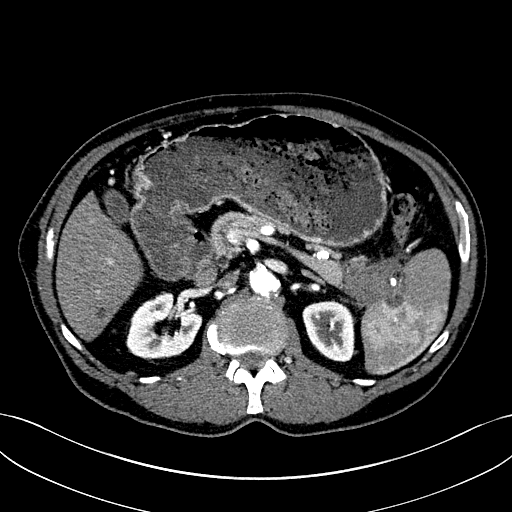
Picture 1: Axial slice of a contrast-enhanced CT (arterial phase), soft-tissue window (W 300, L 70).
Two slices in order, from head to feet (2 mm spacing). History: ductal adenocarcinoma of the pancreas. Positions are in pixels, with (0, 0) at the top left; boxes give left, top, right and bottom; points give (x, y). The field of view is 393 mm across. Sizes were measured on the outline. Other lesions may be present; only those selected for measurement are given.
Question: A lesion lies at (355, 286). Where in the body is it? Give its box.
Answer: Pancreatic tail mass, 4.8 cm in long axis; <box>344 259 401 307</box>.
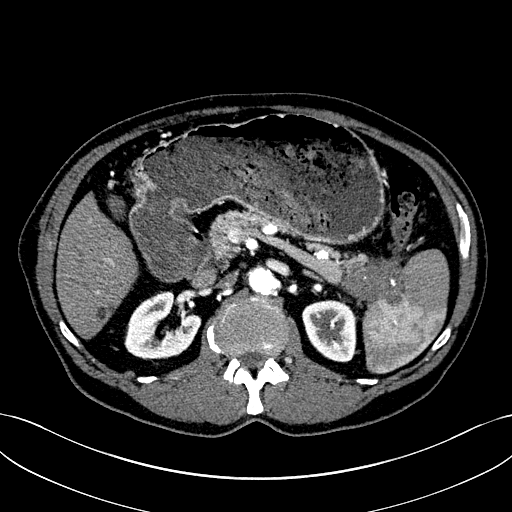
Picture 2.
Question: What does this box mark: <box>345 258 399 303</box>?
Answer: Pancreatic tail mass, 4.5 × 3.8 cm.